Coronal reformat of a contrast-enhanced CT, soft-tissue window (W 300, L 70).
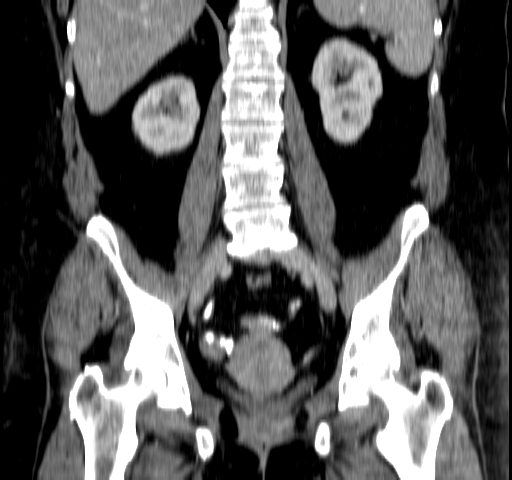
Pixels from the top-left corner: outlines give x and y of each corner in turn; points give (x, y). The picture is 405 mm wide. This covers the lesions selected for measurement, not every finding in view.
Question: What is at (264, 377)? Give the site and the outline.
Answer: Endometrial mass, 35 mm in long axis; <outline>255 347 265 347 276 355 270 364 271 371 276 378 275 384 273 387 258 387 250 371 251 364 249 361 252 358 250 355 251 351</outline>.
Pathology of the endometrial mass: endometrioid adenocarcinoma of the endometrium.